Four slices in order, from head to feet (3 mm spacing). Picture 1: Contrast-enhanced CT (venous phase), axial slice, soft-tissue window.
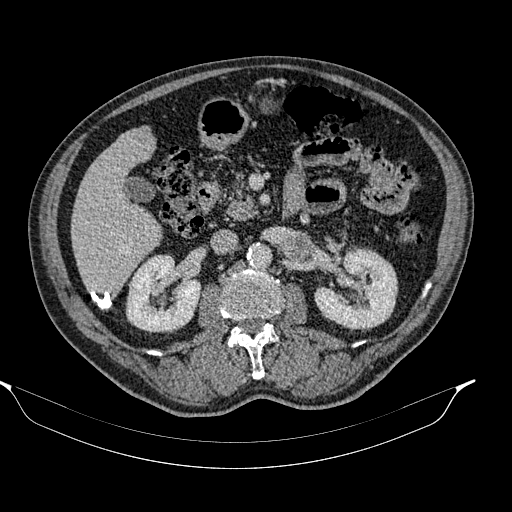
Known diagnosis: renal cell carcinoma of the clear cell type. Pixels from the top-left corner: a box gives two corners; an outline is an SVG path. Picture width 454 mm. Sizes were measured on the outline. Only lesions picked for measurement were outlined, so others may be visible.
FINDINGS: Retroperitoneal lymph node: 23 mm in short axis; outline M291 234L303 235L308 238L310 243L309 253L306 257L302 259H291L286 257L281 247L283 240Z.
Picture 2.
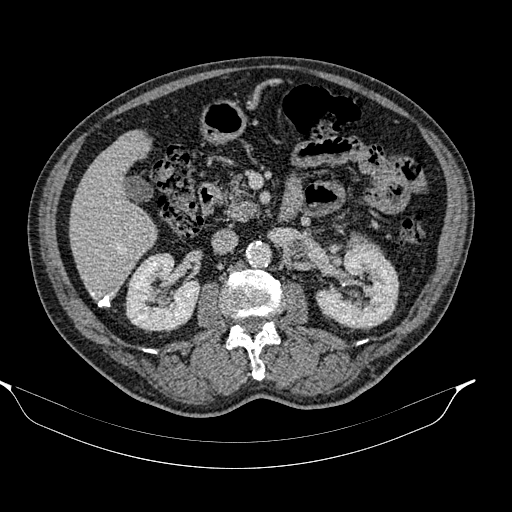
FINDINGS:
1. The picture shows a retroperitoneal lymph node, 19 mm in short axis; outline M297 237L304 239L307 247L304 256L297 258L289 256L286 248L288 241Z.
2. The outer part of the left renal mass is seen (32 × 20 mm); outline M354 231H358L379 247L380 252L379 255L375 258L367 259L353 255L347 251L346 246L350 233Z.
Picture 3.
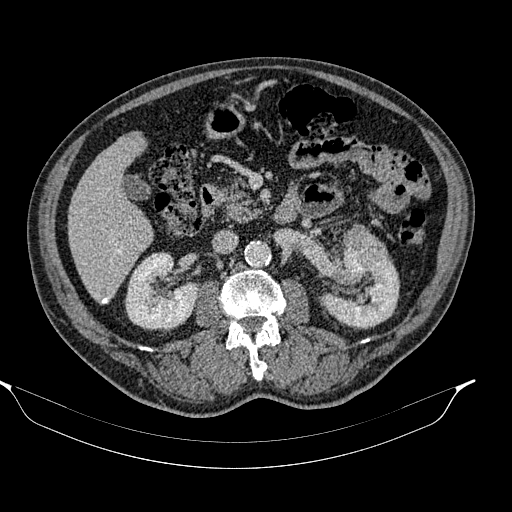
FINDINGS:
1. Edge of the retroperitoneal lymph node: 8 mm in short axis; box x1=292 y1=241 x2=301 y2=250.
2. The edge of the left renal mass (part 1 of 2) is seen (15 mm in long axis); outline M334 272H339L345 274L347 278L346 282L341 284L335 282L332 278V274Z.
3. Edge of the left renal mass (part 2 of 2): 43 mm in long axis; outline M355 224L364 225L369 232L385 244L387 250L386 258L380 262L371 265L360 261L345 250L343 239L345 233Z.
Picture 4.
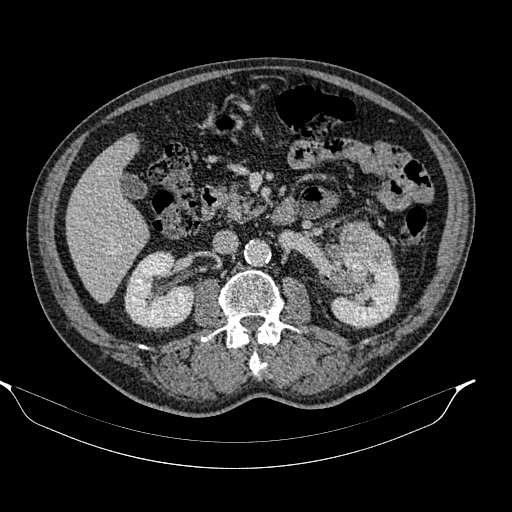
FINDINGS:
1. Left renal mass (part 1 of 2): 24 × 15 mm; outline M333 270H341L350 273L354 279V285L351 287L344 288L337 286L333 283L330 277V273Z.
2. A left renal mass (part 2 of 2) is seen (56 × 38 mm); outline M363 221L389 245L390 255L383 263L364 265L333 260L328 255V248L331 244L338 242L343 226Z.